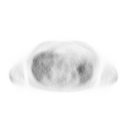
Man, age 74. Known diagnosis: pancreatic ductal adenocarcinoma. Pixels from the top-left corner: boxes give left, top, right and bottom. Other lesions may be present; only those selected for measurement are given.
FINDINGS: Region outlined for the pancreatic tail mass: mean SUV about 2.3; <box>77 63 85 74</box>.
Axial slice of a PET, inverted gray scale from SUV 0 to 5.